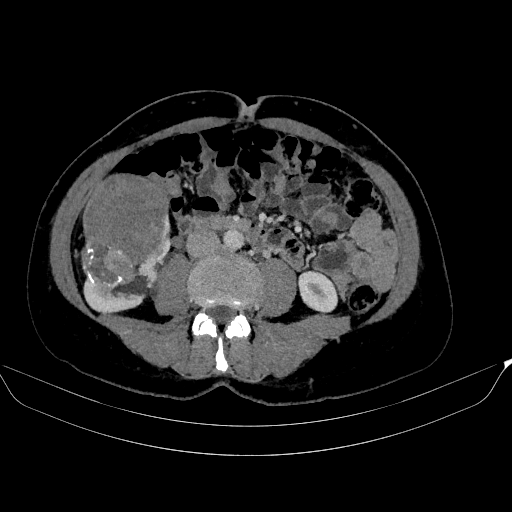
Axial slice of a venous-phase CT, soft-tissue window (W 300, L 70).
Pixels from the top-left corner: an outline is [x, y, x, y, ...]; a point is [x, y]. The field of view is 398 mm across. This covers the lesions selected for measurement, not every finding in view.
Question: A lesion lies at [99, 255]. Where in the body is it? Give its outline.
Answer: Lesion in the right kidney, 46 × 33 mm, mean 65 HU; outline [87, 242, 94, 242, 124, 253, 134, 269, 131, 280, 105, 288, 93, 283, 85, 275, 82, 265, 82, 249].
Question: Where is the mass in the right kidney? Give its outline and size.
Answer: Outline [115, 174, 129, 174, 143, 178, 157, 185, 165, 194, 169, 232, 158, 252, 147, 259, 134, 260, 119, 248, 91, 239, 85, 234, 83, 217, 88, 200, 98, 184], 71 × 69 mm, averaging 50 HU.
Tissue diagnosis of the mass in the right kidney: clear cell RCC.